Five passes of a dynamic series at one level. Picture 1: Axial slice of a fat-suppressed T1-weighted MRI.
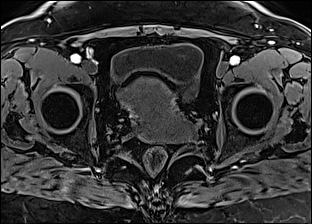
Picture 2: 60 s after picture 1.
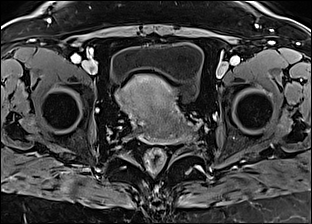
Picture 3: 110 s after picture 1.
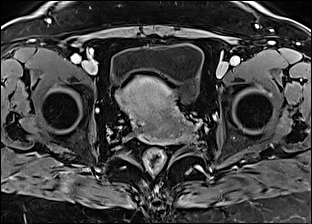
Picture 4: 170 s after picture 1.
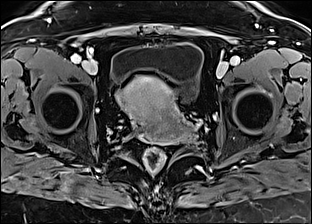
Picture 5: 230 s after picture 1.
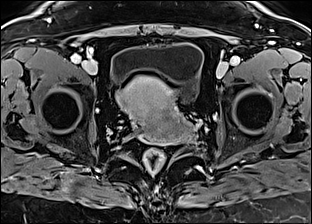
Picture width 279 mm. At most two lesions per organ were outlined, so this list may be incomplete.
FINDINGS: The picture shows the tumor-bearing uterus, 42 mm in long axis.
Signal of the tumor-bearing uterus, relative to picture 1: 1.9× on picture 2, 2.1× on picture 3, 2.1× on picture 4 and 2.1× on picture 5.
IMPRESSION: The tumor in the uterus proved to be endometrioid endometrial carcinoma.